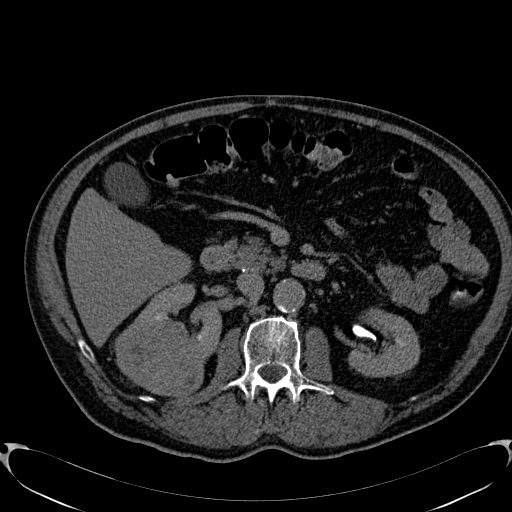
Axial slice of a contrast-enhanced CT (delayed phase), soft-tissue window, mean of 3 thin slices.
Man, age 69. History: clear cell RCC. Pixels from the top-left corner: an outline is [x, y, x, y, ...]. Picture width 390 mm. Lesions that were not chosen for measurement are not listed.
A right renal mass is seen (74 × 56 mm); outline [142, 319, 170, 320, 183, 325, 201, 358, 204, 377, 198, 390, 185, 397, 168, 396, 143, 386, 125, 374, 115, 355, 115, 344, 124, 328].